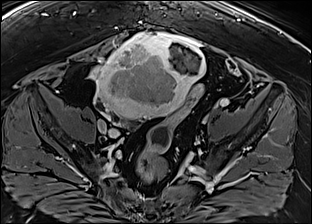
Picture 1: Post-contrast fat-suppressed T1-weighted MRI, axial slice. 320 mm wide.
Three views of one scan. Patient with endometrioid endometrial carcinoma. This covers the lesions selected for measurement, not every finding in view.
- Tumor-bearing uterus: 125 × 89 mm
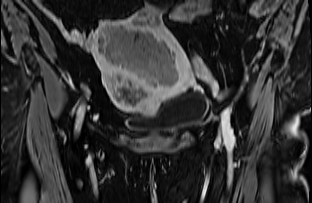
Picture 2: Post-contrast fat-suppressed T1-weighted MRI, coronal reformat. 320 mm wide.
- Tumor-bearing uterus: 128 mm in long axis
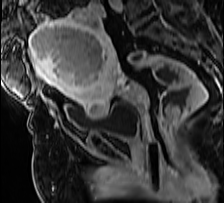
Picture 3: Post-contrast fat-suppressed T1-weighted MRI, sagittal reformat. 230 mm wide.
- Tumor-bearing uterus: 144 × 89 mm
Whole tumor-bearing uterus: 125 × 89 mm across and 116 mm from top to bottom; volume about 580 mL.